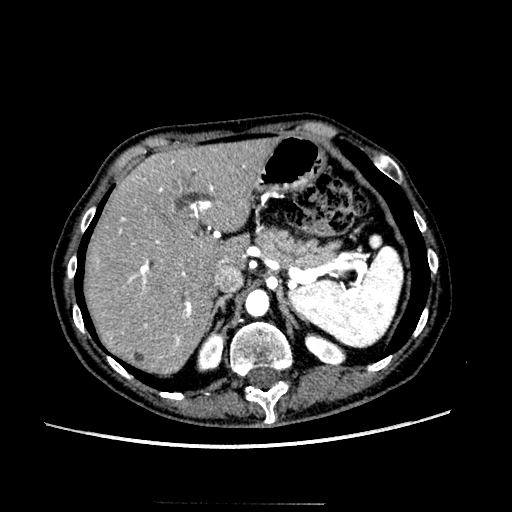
Picture 1: Axial slice of a contrast-enhanced CT, soft-tissue window (W 300, L 70).
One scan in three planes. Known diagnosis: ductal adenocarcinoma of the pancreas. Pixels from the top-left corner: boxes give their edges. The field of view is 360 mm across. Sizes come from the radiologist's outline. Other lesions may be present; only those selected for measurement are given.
FINDINGS: The picture shows a hepatic lesion, 1.1 × 0.8 cm, mean 25 HU; box (left=131, top=350, right=145, bottom=361).
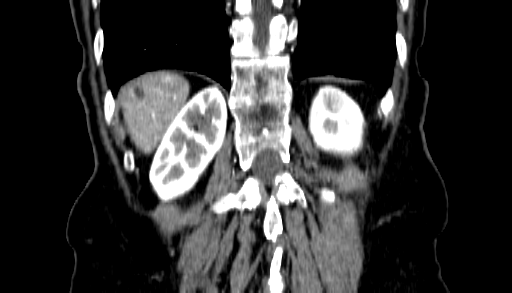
Picture 2: Contrast-enhanced CT, coronal reformat, soft-tissue window (W 300, L 70).
FINDINGS: The picture shows a hepatic lesion, 1.1 × 1.0 cm, about 25 HU; box (left=132, top=85, right=146, bottom=99).
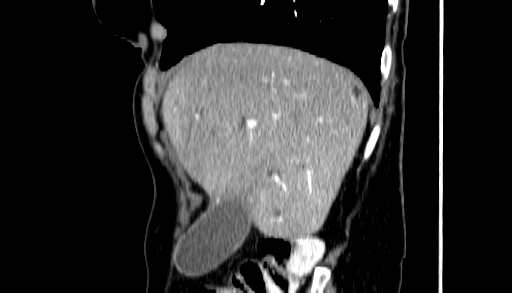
Picture 3: Contrast-enhanced CT, sagittal reformat, soft-tissue window (W 300, L 70).
FINDINGS: The picture shows a hepatic lesion, 1.1 cm in long axis, mean 25 HU; box (left=349, top=85, right=363, bottom=99).
In three dimensions the hepatic lesion is 1.1 × 0.8 × 1.0 cm (long axis, short axis, height), with a volume near 0.5 mL.